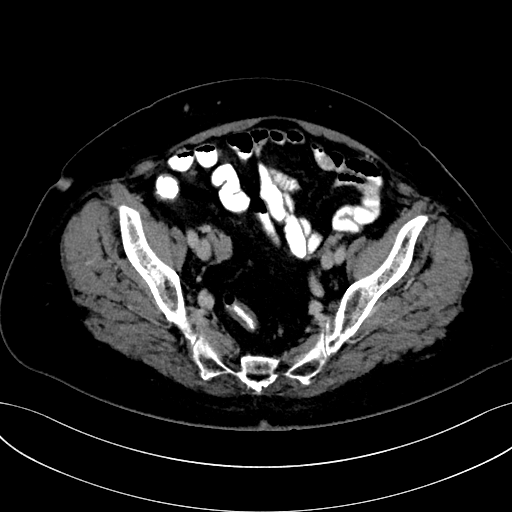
Picture 1: Contrast-enhanced CT (venous phase), axial slice, soft-tissue window (W 300, L 70), mean of 3 thin slices.
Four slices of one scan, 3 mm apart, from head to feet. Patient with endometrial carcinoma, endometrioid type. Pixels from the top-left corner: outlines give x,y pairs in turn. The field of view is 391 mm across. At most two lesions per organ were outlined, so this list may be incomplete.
FINDINGS: The outer part of the uterus is seen (1.9 cm in long axis); outline (228,236,232,239,232,253,229,257,222,259,216,257,215,249,218,241).
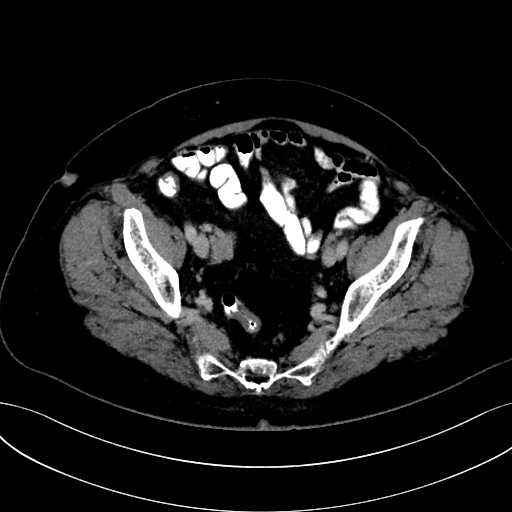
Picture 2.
FINDINGS: The picture shows the outer part of the uterus, 2.8 × 1.4 cm; outline (229,232,232,232,235,240,232,246,232,257,223,260,219,263,212,262,211,259,212,252,221,238).
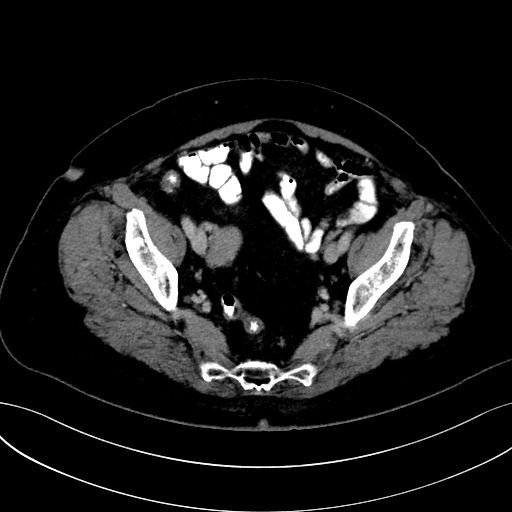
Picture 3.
FINDINGS: The picture shows the outer part of the uterus, 3.7 cm in long axis; outline (226,226,234,226,239,229,241,232,241,241,234,260,227,265,210,267,206,262,206,252,214,235,221,228).
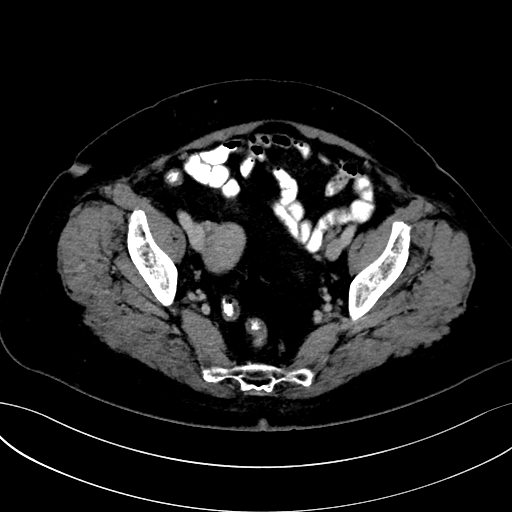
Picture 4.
FINDINGS: The picture shows the uterus, 4.2 cm in long axis; outline (231,222,237,224,244,234,241,254,229,270,223,273,210,272,205,265,203,255,206,236,220,224).